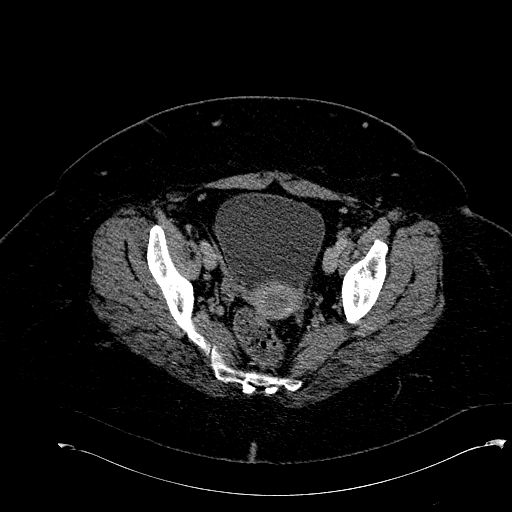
CT, axial slice, soft-tissue window.
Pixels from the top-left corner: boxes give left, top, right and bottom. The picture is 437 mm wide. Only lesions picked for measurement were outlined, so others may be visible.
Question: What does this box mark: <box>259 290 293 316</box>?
Answer: Outlined region in the uterus, 30 × 22 mm.
Tissue diagnosis of the tumor in the uterus: endometrioid endometrial carcinoma.